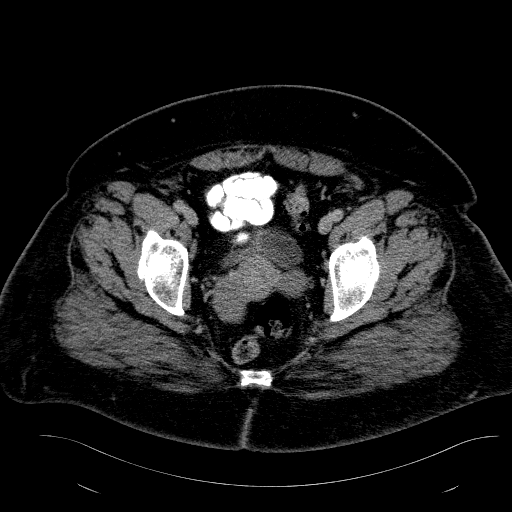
Picture 1: CT, axial slice, soft-tissue window.
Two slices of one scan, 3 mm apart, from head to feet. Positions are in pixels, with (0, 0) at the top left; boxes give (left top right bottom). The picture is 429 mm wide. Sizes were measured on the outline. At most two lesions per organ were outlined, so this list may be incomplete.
- Outer part of the outlined region in the uterus: 14 × 12 mm; box (256 266 269 282)
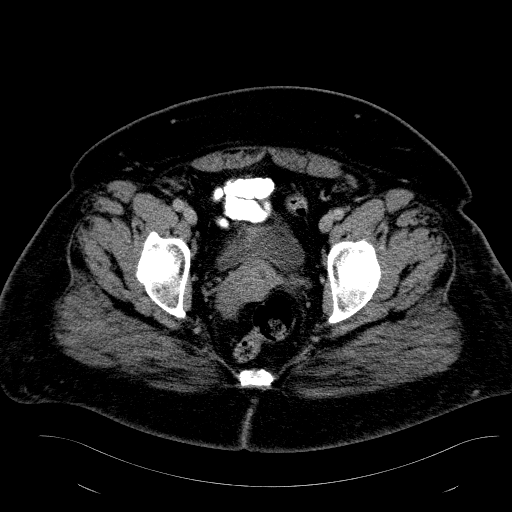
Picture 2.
- Outer part of the outlined region in the uterus: 13 × 10 mm; box (256 267 267 281)